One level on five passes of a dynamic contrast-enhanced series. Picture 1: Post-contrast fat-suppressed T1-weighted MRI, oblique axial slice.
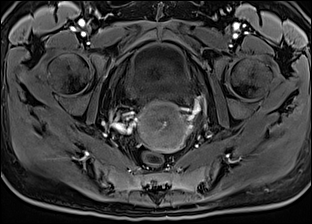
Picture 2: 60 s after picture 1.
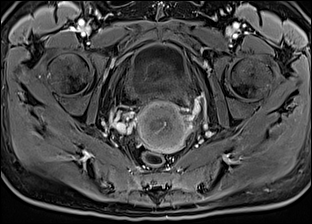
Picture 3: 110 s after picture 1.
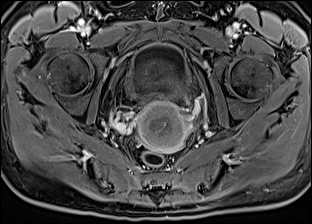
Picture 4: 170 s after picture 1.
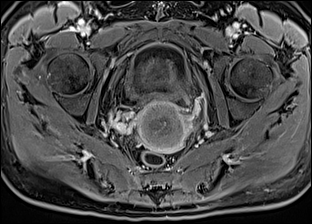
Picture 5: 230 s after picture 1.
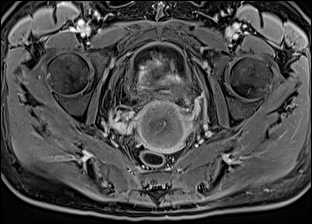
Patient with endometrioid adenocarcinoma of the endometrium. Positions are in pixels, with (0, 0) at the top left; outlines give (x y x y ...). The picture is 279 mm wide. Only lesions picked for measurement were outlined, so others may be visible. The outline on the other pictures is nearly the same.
[{"finding": "uterus", "details": "5.0 × 4.5 cm", "outline": "(155 101 167 101 178 105 185 118 187 127 187 135 182 147 176 151 165 153 150 149 144 145 139 136 136 121 138 113 145 105)"}]